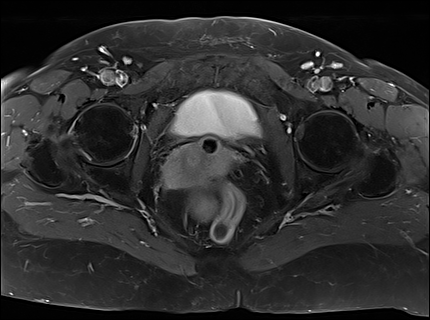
Picture 1: Post-contrast fat-suppressed T1-weighted MRI, axial slice.
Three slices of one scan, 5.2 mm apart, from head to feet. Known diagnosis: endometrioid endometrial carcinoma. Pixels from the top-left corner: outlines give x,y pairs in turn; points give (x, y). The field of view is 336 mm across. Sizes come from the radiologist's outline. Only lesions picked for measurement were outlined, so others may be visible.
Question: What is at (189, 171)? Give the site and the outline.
Answer: Uterus, 6.9 × 6.5 cm; outline (188,143,197,143,201,151,209,157,216,155,223,147,227,147,238,151,244,159,244,163,227,172,216,184,214,192,219,206,212,219,205,223,191,218,188,214,186,207,187,189,165,189,162,187,160,180,160,168,169,153,176,147).
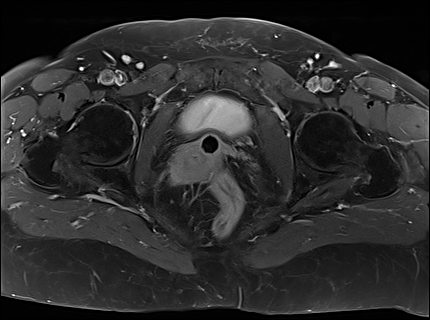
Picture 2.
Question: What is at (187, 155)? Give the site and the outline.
Answer: Outer part of the uterus, 4.8 × 3.4 cm; outline (197,140,199,150,204,155,211,157,221,152,222,166,211,179,183,184,169,184,169,161,177,146).
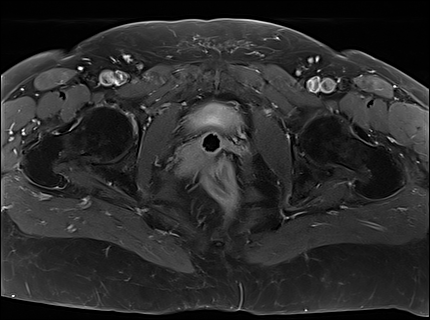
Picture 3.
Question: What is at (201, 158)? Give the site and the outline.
Answer: Outer part of the uterus, 3.6 × 2.6 cm; outline (200,137,202,152,215,155,214,160,211,164,187,176,176,177,175,168,182,147).